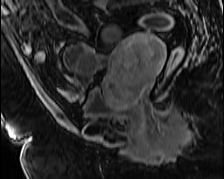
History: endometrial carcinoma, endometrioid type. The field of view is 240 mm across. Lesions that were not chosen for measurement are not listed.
Mass in the left ovary (part 1 of 2): 51 × 39 mm. A mass in the left ovary (part 2 of 2) is seen (23 mm in long axis). Uterine tumor: 79 × 44 mm.
Sagittal reformat of a post-contrast fat-suppressed T1-weighted MRI.